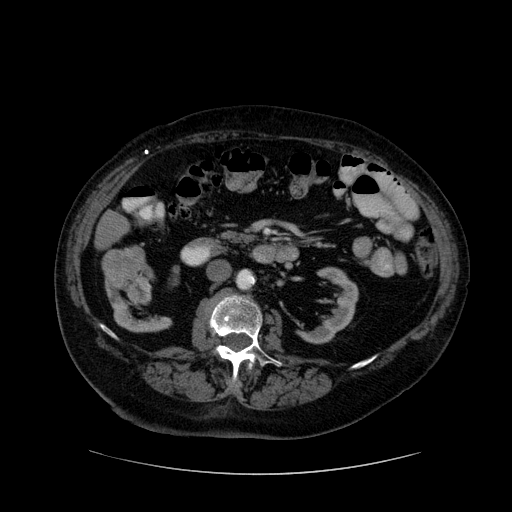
Picture 1: Contrast-enhanced CT, axial slice, soft-tissue window.
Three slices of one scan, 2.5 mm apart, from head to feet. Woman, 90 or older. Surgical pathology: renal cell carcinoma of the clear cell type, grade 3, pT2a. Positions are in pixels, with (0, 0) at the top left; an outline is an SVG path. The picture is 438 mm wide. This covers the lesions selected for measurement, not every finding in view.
FINDINGS: The picture shows a mass in the right kidney, 56 × 41 mm; outline M131 246L144 250L146 263L153 274L149 282L151 293L149 302L144 304L134 303L125 291L109 284L101 263L106 251Z.
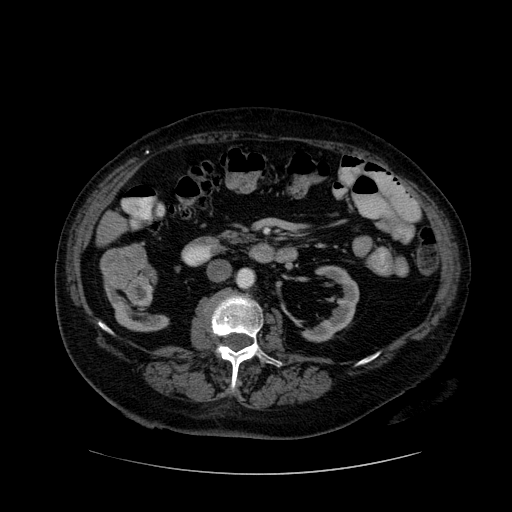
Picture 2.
FINDINGS: A mass in the right kidney is seen (58 × 42 mm); outline M133 244L140 245L144 249L147 262L156 274L152 298L147 305L134 303L124 292L106 281L100 266L101 257L105 252Z.
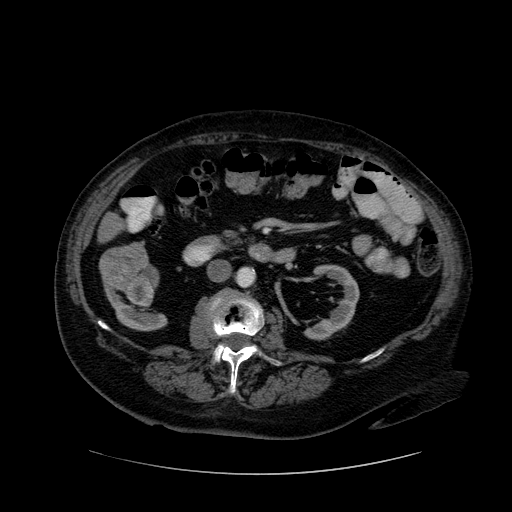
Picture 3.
FINDINGS: Mass in the right kidney: 60 × 45 mm; outline M135 242L143 245L148 261L158 275L153 298L148 305L136 304L125 294L105 282L99 268L100 257L104 251Z.